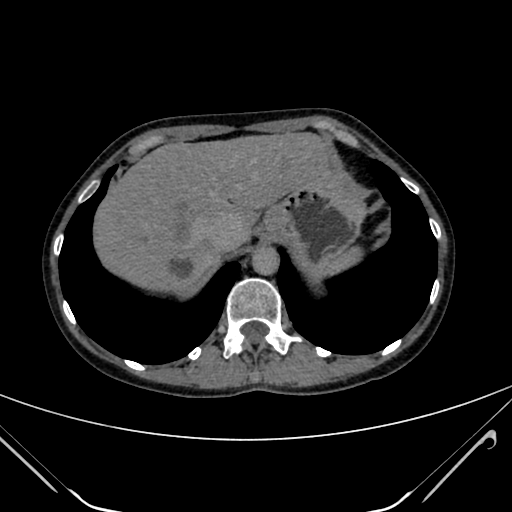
Contrast-enhanced CT, axial slice, soft-tissue window (W 400, L 90).
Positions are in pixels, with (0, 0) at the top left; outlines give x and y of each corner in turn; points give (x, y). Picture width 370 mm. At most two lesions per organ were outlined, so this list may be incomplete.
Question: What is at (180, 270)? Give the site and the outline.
Answer: Hepatic lesion, 2.2 × 2.0 cm, mean 25 HU; <outline>175 253 190 255 195 262 195 270 194 274 185 279 173 278 169 273 167 267 167 259 169 255</outline>.
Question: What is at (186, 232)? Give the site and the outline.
Answer: Edge of the mass in the liver, 1.7 × 1.6 cm; <outline>180 220 187 220 191 223 193 228 193 234 190 240 179 241 174 238 173 227 176 221</outline>.